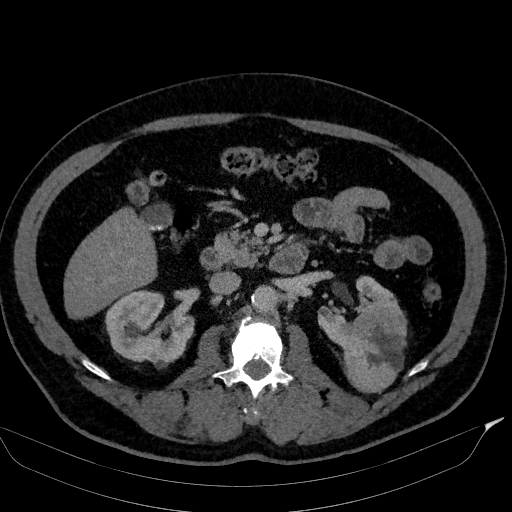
Picture 1: Axial slice of a venous-phase CT, soft-tissue window.
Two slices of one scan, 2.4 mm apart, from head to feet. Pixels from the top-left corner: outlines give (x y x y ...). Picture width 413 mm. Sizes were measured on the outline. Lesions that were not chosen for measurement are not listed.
[{"finding": "mass in the left kidney", "details": "78 × 57 mm", "outline": "(378 300 393 300 398 304 406 322 402 365 394 380 387 387 373 392 361 391 349 380 344 363 344 350 338 343 338 331 340 327 352 322 364 307)"}]
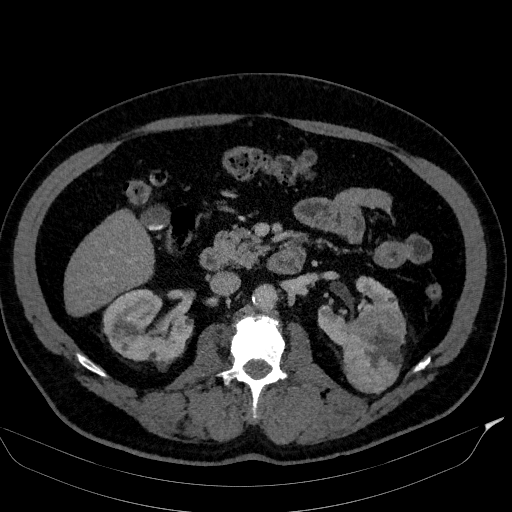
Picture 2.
[{"finding": "mass in the left kidney", "details": "76 × 53 mm", "outline": "(378 302 391 303 398 306 405 322 400 368 395 381 384 390 373 393 362 392 353 388 347 377 340 333 347 323 357 318 365 306)"}]
Pathology of the mass in the left kidney: renal cell carcinoma of the clear cell type.